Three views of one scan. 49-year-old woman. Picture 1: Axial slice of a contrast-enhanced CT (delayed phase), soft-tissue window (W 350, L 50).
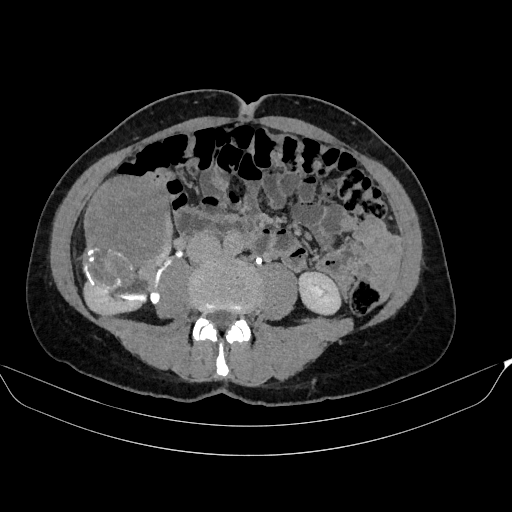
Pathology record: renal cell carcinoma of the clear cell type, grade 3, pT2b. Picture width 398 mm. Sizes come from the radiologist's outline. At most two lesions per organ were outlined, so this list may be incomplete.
A lesion in the right kidney is seen (46 × 33 mm). A mass in the right kidney is seen (72 × 70 mm).
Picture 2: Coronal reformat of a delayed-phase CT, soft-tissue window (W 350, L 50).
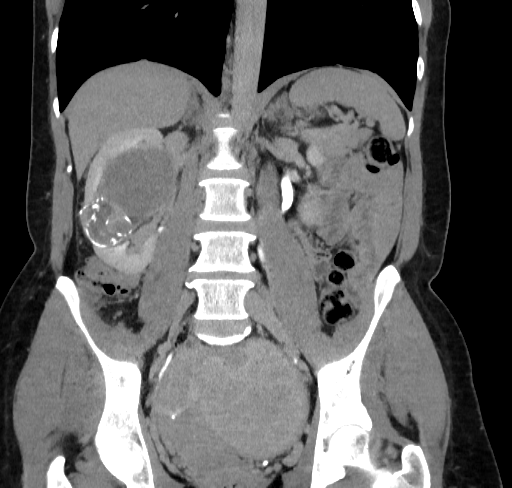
A lesion in the right kidney is seen (48 × 36 mm). A mass in the right kidney is seen (64 mm in long axis).
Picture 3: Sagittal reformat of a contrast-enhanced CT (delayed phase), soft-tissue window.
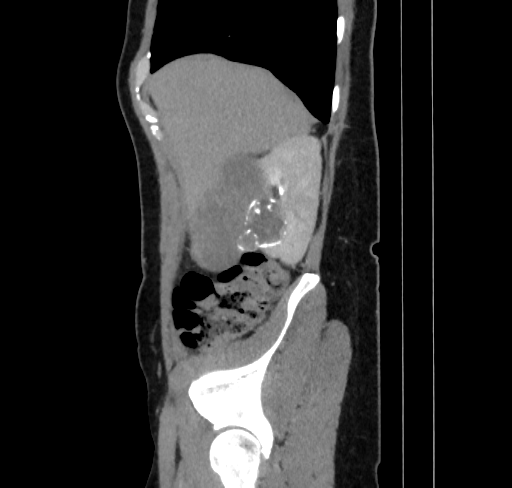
The picture shows a mass in the right kidney, 96 × 45 mm. The picture shows a lesion in the right kidney, 49 mm in long axis.
Over the whole scan the lesion in the right kidney measures 48 × 33 × 43 mm (long axis, short axis, height), about 33 mL.